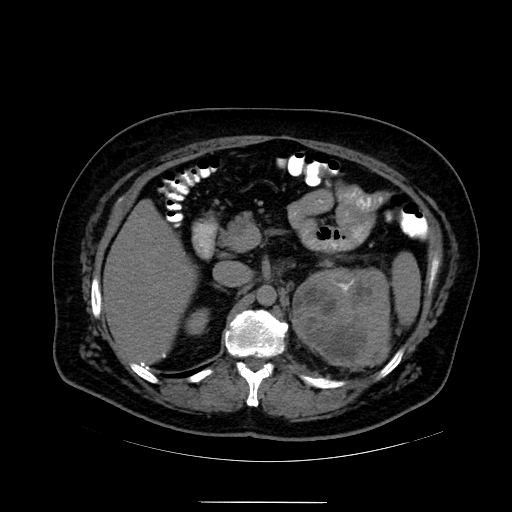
Axial slice of a contrast-enhanced CT (delayed phase), soft-tissue window (W 400, L 90).
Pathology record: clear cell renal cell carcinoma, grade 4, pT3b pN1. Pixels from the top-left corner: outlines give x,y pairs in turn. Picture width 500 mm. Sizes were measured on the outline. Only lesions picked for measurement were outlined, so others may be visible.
Selected for measurement:
- Mass in the left kidney: 110 × 103 mm, about 55 HU; outline (330,269,380,270,387,283,389,347,382,361,367,366,336,365,298,338,292,325,291,312,295,292,304,279)